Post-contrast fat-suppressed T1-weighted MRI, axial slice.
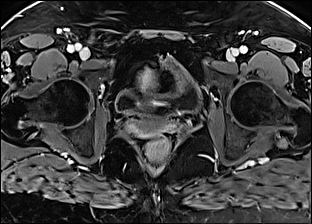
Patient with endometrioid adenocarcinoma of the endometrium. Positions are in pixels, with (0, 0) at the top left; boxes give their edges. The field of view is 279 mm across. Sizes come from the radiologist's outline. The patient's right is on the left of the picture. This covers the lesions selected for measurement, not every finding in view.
- Outer part of the uterus (part 1 of 2): 2.6 cm in long axis; box (left=135, top=66, right=158, bottom=94)
- Outer part of the uterus (part 2 of 2): 2.6 × 1.1 cm; box (left=135, top=120, right=163, bottom=132)